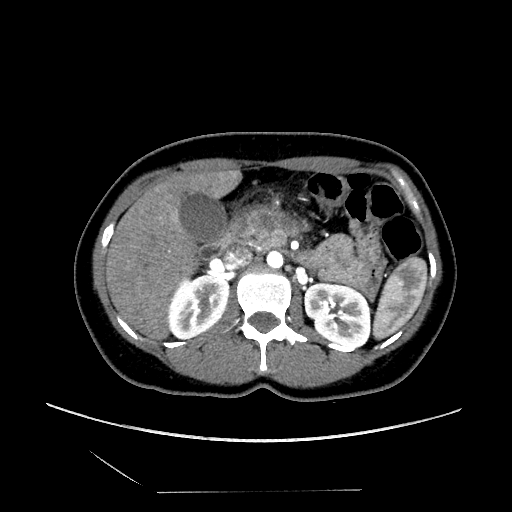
Picture 1: Axial slice of a contrast-enhanced CT (arterial phase), soft-tissue window.
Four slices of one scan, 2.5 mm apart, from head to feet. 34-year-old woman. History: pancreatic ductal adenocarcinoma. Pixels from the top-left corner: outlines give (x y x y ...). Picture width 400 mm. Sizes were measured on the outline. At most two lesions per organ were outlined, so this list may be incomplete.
Measured lesion: A mass in the head of the pancreas is seen (2.4 cm in long axis); outline (259 210 273 210 279 216 279 228 277 232 272 234 260 234 256 233 251 227 250 219 254 212).
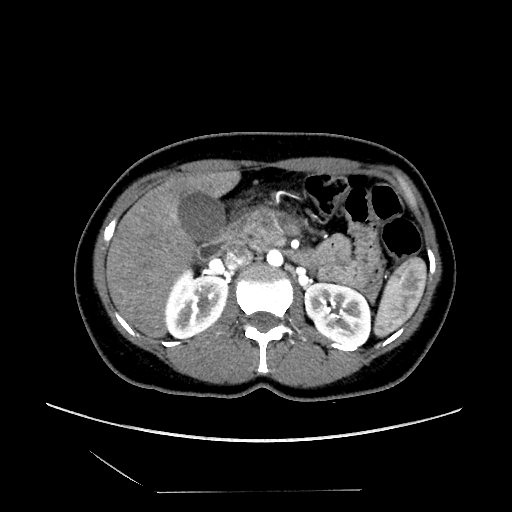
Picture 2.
A mass in the head of the pancreas is seen (1.8 cm in long axis); outline (269 211 274 214 276 223 272 231 262 231 256 225 256 216 260 212).
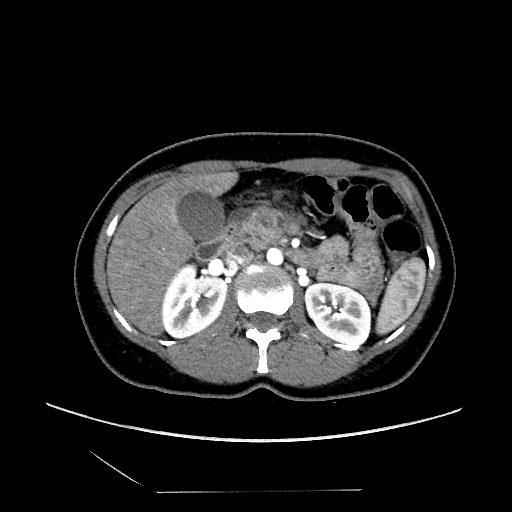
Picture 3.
The picture shows the outer part of the mass in the head of the pancreas, 1.7 × 1.4 cm; outline (261 210 267 210 273 213 275 223 273 226 264 228 255 221 255 214).
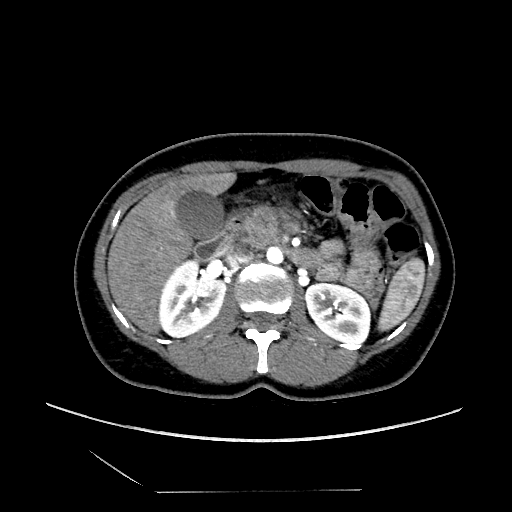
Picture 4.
Edge of the mass in the head of the pancreas: 1.4 cm in long axis; outline (264 212 270 215 272 221 270 226 261 226 257 224 256 218 258 213).